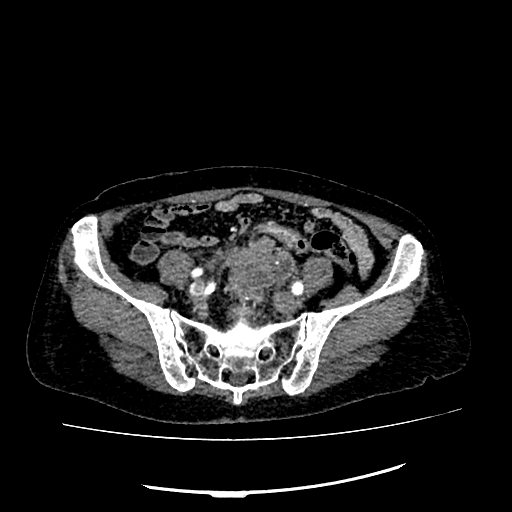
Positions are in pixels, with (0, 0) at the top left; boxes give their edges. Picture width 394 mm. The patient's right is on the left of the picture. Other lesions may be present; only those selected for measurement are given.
- Mass in the pelvis: 4.9 cm in long axis, mean 55 HU; box (left=232, top=251, right=294, bottom=292)
Axial slice of a contrast-enhanced CT, soft-tissue window (W 300, L 70).